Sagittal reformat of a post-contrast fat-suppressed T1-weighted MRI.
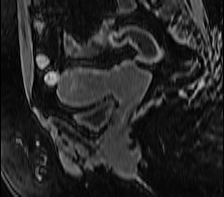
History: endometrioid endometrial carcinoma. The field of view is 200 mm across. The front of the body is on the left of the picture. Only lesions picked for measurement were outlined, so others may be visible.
- Uterus with the tumor inside it: 86 × 34 mm